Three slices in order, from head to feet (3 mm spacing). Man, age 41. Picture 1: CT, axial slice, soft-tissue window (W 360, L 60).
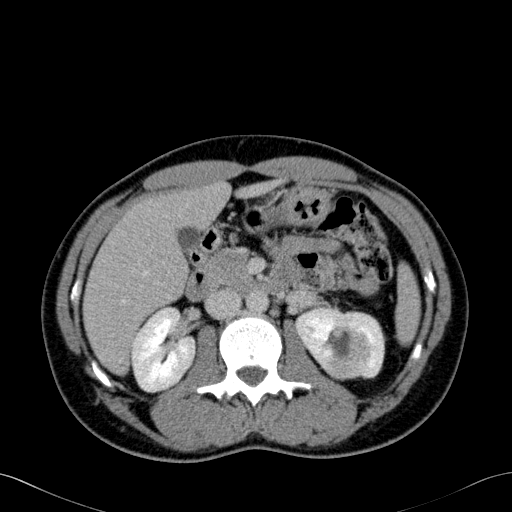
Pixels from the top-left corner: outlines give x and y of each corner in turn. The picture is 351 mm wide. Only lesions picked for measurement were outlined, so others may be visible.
The picture shows the edge of the left renal mass, 38 mm in long axis; <outline>351 327 357 328 365 334 369 343 368 362 360 374 353 377 334 378 323 367 323 360 340 330</outline>.
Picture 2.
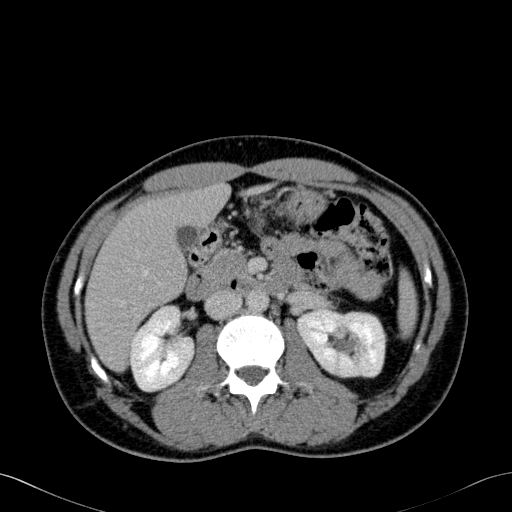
The picture shows the outer part of the left renal mass, 18 × 12 mm; <outline>352 334 355 334 358 337 357 348 349 354 346 355 336 351 335 347 337 342 339 340 347 338</outline>.
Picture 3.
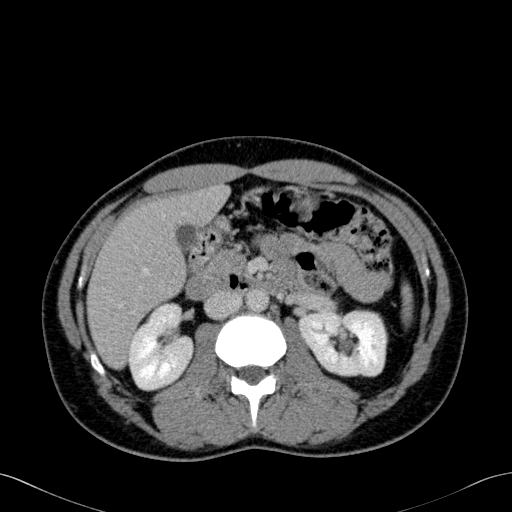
The picture shows the edge of the left renal mass, 12 × 9 mm; <outline>349 339 352 340 353 345 348 354 339 352 339 344</outline>.